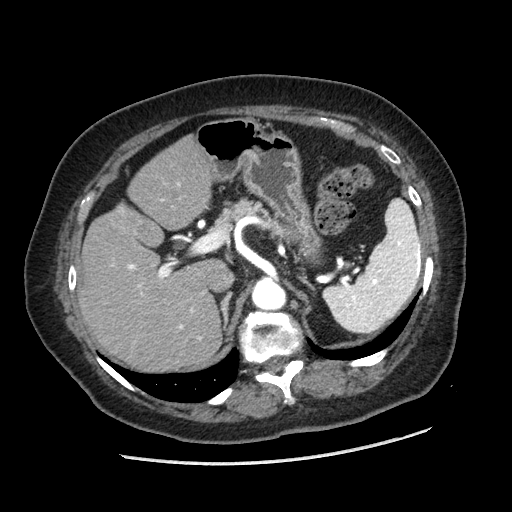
Picture 1: Contrast-enhanced CT, axial slice, soft-tissue window (W 400, L 50).
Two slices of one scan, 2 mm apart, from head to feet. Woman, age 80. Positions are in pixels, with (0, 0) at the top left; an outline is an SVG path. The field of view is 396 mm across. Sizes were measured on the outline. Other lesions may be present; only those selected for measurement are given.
- Edge of the pancreatic mass: 2.1 cm in long axis; outline M280 222L290 226L298 232L299 239L298 243L292 244L286 241L282 233Z
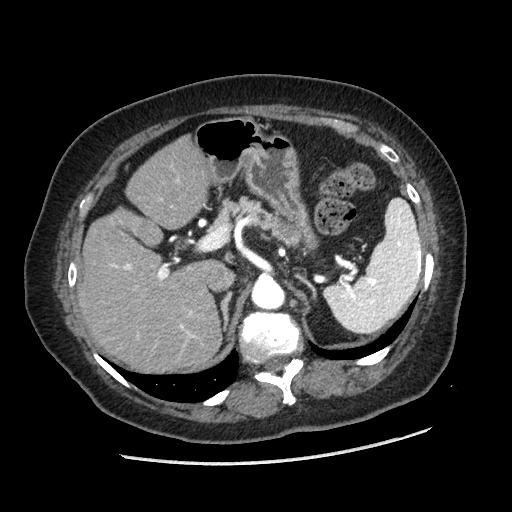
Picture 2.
- Pancreatic mass: 3.0 × 1.5 cm, mean 90 HU; outline M270 217H278L296 227L300 234L299 242L294 245H290L282 240L274 237L269 221Z